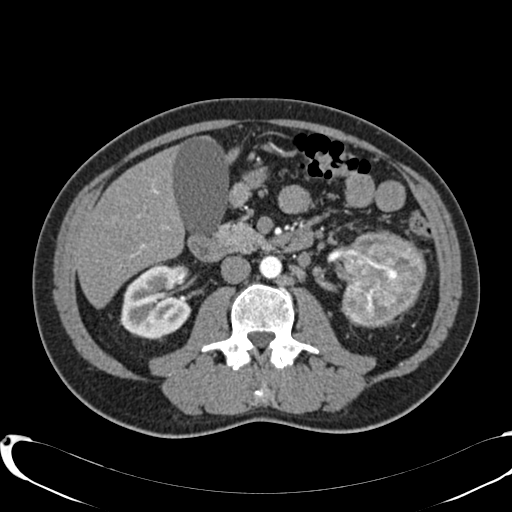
Picture 1: Axial slice of an arterial-phase CT, soft-tissue window (W 400, L 40), mean of 3 thin slices.
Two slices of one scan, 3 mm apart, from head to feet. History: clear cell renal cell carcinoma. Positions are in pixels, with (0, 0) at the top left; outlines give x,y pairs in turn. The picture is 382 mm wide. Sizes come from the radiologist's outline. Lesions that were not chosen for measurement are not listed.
- Outlined region in the left kidney: 73 mm in long axis, averaging 90 HU; outline (392,232,413,245,421,255,424,265,423,285,416,302,390,322,379,325,357,323,346,315,342,303,344,294,354,279,346,268,349,247,355,238,365,233)
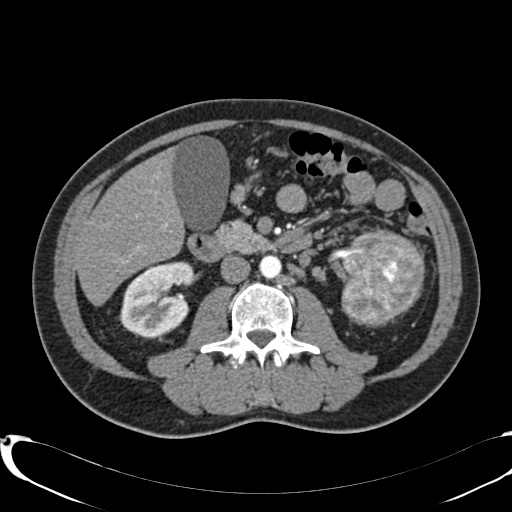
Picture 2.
- Outlined region in the left kidney: 73 mm in long axis, about 85 HU; outline (386,230,418,248,424,263,424,279,416,301,392,321,382,324,360,323,347,316,342,308,342,292,352,279,350,274,344,270,343,259,361,251,352,246,354,238,373,231)